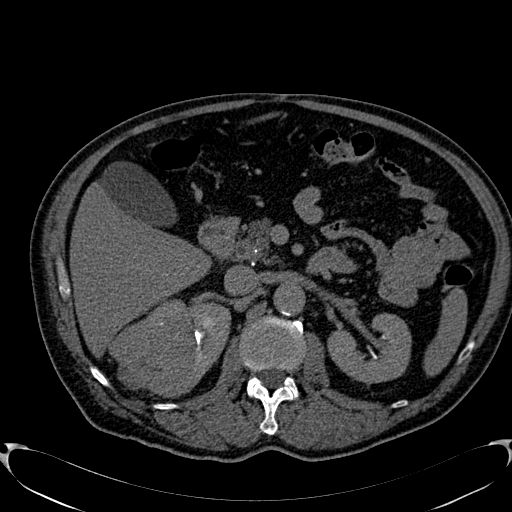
Picture 1: Contrast-enhanced CT (delayed phase), axial slice, soft-tissue window (W 450, L 110), mean of 3 thin slices.
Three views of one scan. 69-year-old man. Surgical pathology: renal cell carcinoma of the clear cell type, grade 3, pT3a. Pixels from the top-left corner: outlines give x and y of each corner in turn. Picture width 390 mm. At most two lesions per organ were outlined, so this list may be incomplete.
FINDINGS: The picture shows a right renal mass, 8.0 × 7.2 cm, about 60 HU; <outline>171 299 181 301 190 315 197 357 196 376 190 389 176 397 122 387 118 379 119 365 108 348 111 336 149 318 162 303</outline>.
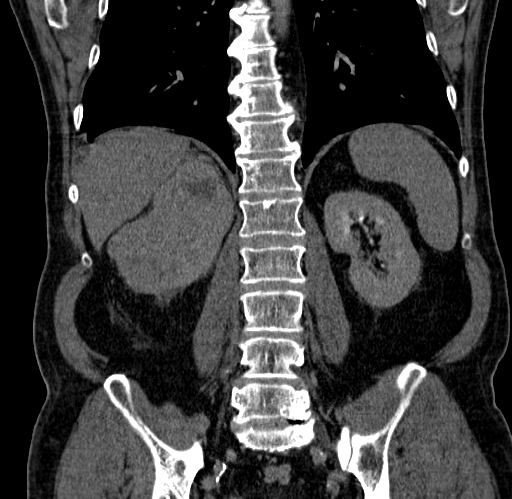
Picture 2: Coronal reformat of a delayed-phase CT, soft-tissue window (W 450, L 110).
FINDINGS:
1. A right renal mass is seen (7.2 × 6.8 cm, mean 60 HU); <outline>162 206 186 219 187 226 184 227 188 233 195 235 201 259 183 283 169 289 165 293 136 292 127 284 108 251 109 240 114 238 120 227 143 218 154 207</outline>.
2. The picture shows a mass in the right kidney, 6.9 cm in long axis, mean 55 HU; <outline>191 152 210 157 209 161 220 173 232 200 233 208 230 224 219 238 196 237 196 234 191 233 186 227 190 226 188 225 187 218 172 212 165 205 153 204 152 196 156 188 164 183 172 167 180 163</outline>.
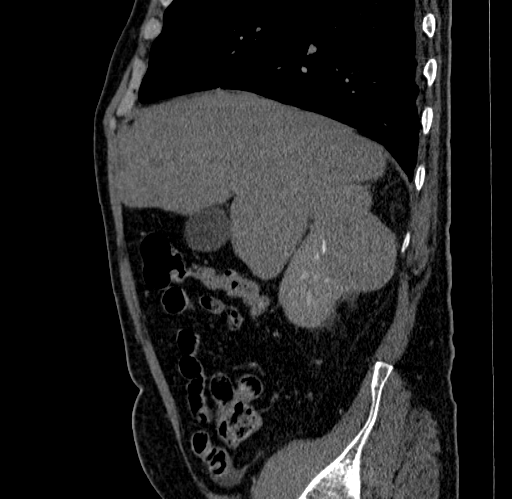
Picture 3: Contrast-enhanced CT (delayed phase), sagittal reformat, soft-tissue window (W 450, L 110).
FINDINGS:
1. The picture shows the outer part of the mass in the right kidney, 4.8 × 2.1 cm; <outline>355 184 368 188 371 196 368 205 350 205 329 214 311 213 315 208 310 201 316 199 313 197 321 188</outline>.
2. The picture shows a right renal mass, 7.3 × 6.8 cm, mean 60 HU; <outline>351 206 369 206 368 212 395 237 394 263 390 277 379 288 362 293 342 293 328 284 328 273 319 265 318 259 324 249 319 244 303 240 308 235 311 226</outline>.
Over the whole scan the right renal mass measures 8.0 × 7.2 cm across and 6.7 cm from top to bottom, about 140 mL.